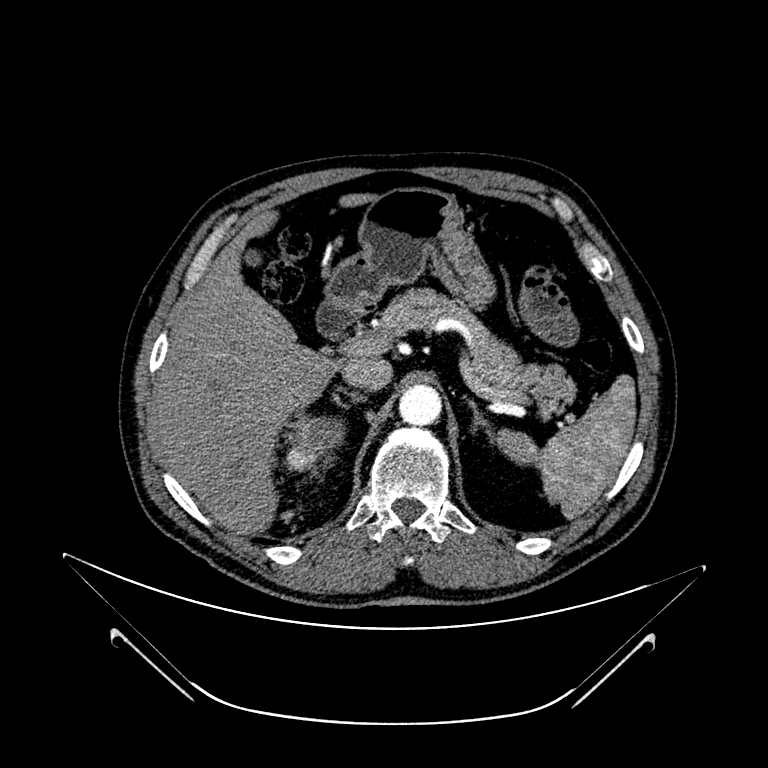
Picture 1: Axial slice of an arterial-phase CT, soft-tissue window (W 300, L 70).
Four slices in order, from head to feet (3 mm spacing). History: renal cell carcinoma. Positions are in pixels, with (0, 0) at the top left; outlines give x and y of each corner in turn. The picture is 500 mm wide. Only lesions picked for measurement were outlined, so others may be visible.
- Outer part of the outlined region in the right kidney: 5.0 × 4.0 cm; <outline>301 413 341 416 346 422 343 444 336 453 334 464 320 477 292 471 285 466 289 433 293 420</outline>
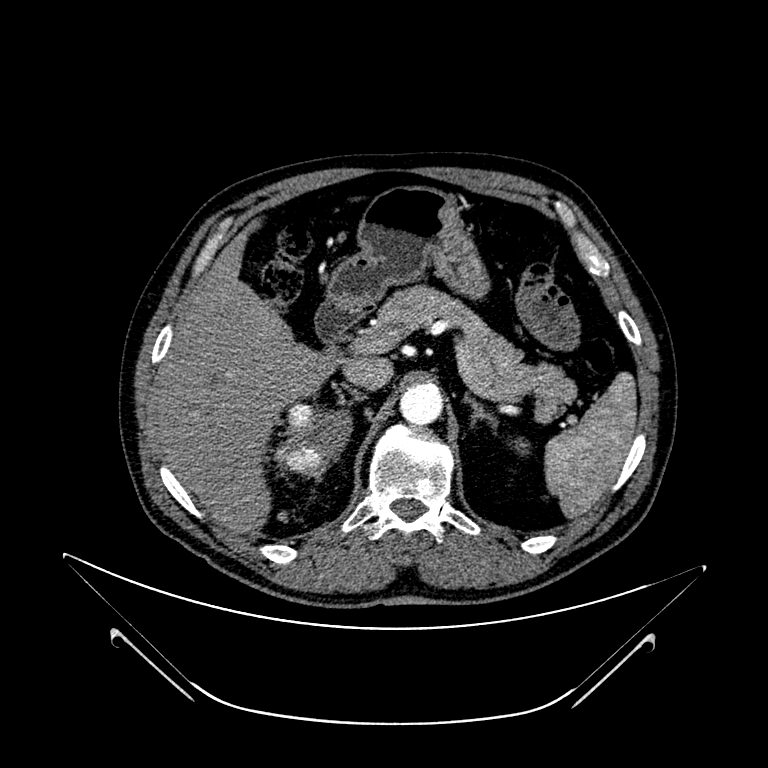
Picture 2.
- Outer part of the outlined region in the right kidney: 5.8 × 4.7 cm; <outline>301 404 329 407 350 413 352 426 345 444 334 464 317 476 310 478 284 469 276 461 274 453 284 436 287 413 291 406</outline>
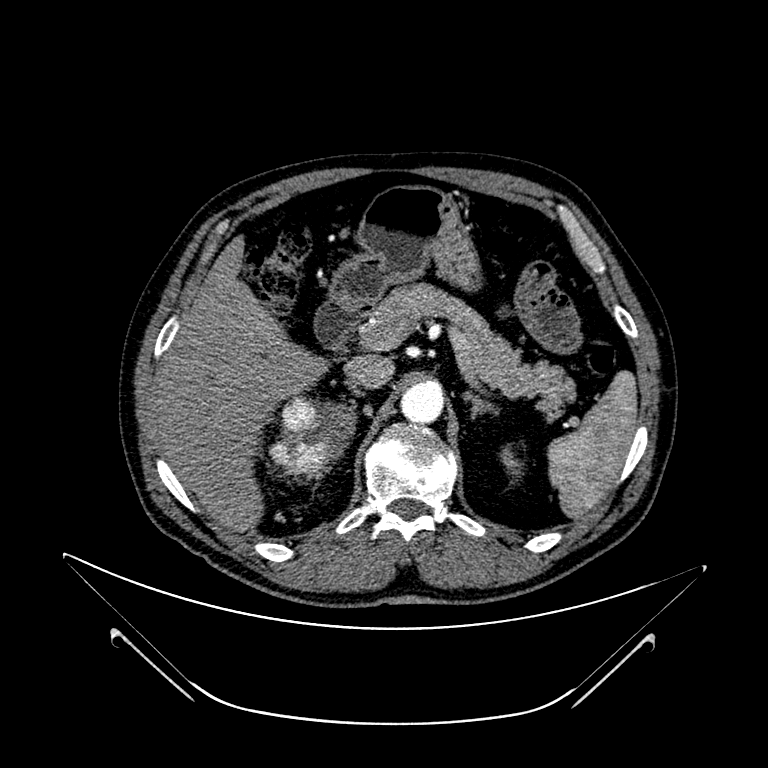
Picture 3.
- Edge of the outlined region in the right kidney: 6.5 × 5.2 cm; <outline>301 397 349 406 356 415 354 432 335 465 324 476 308 482 297 481 274 468 269 454 270 448 279 433 283 408 288 400</outline>
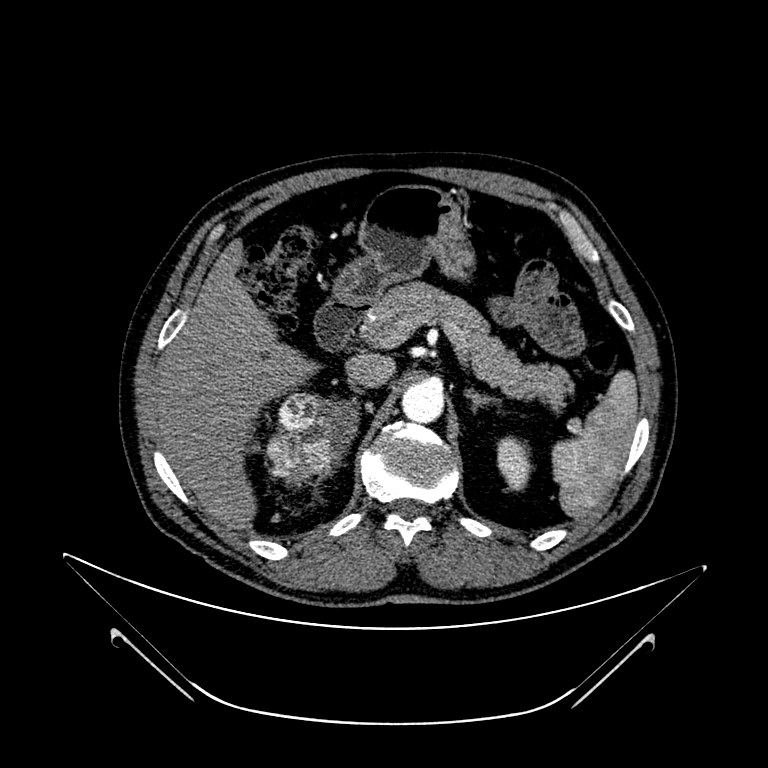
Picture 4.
- Outlined region in the right kidney: 7.1 × 5.6 cm; <outline>306 393 352 402 358 409 360 419 357 432 337 467 324 482 315 486 292 488 272 476 266 442 276 425 280 405 287 396</outline>